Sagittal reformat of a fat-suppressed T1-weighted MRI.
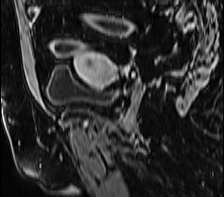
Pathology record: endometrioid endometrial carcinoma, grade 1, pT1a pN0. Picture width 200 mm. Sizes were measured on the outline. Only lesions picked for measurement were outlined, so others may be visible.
The picture shows the uterus (wall and tumor together), 38 mm in long axis.